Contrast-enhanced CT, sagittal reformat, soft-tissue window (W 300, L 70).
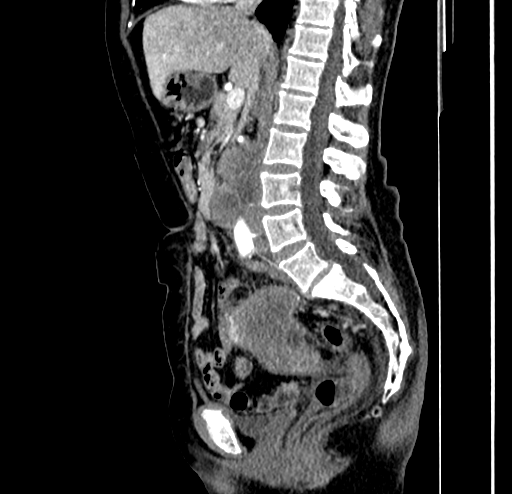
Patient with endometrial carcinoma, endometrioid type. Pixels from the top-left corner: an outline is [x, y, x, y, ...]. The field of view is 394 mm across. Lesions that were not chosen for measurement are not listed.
FINDINGS:
1. A mass in the retroperitoneum (part 1 of 2) is seen (7.0 × 4.5 cm); outline [259, 145, 264, 152, 259, 165, 261, 167, 258, 168, 260, 183, 263, 192, 261, 232, 251, 232, 248, 227, 213, 223, 215, 215, 210, 205, 214, 194, 222, 183, 218, 181, 221, 175, 218, 171, 217, 160, 221, 153, 237, 146].
2. The picture shows a mass in the retroperitoneum (part 2 of 2), 1.4 cm in long axis; outline [255, 237, 260, 237, 264, 239, 267, 244, 267, 250, 263, 251, 257, 249, 256, 244, 258, 240, 254, 239].
3. A pelvic mass is seen (6.0 × 4.8 cm); outline [267, 286, 283, 287, 294, 293, 289, 301, 297, 310, 293, 316, 307, 334, 305, 341, 291, 349, 288, 361, 265, 361, 266, 360, 249, 349, 238, 333, 238, 324, 241, 321, 235, 319, 235, 310, 241, 306, 253, 306, 251, 302, 260, 300, 262, 293, 260, 292].